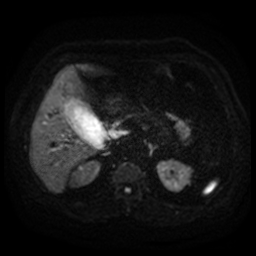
Picture 1: Axial slice of a diffusion-weighted MRI (b = 600).
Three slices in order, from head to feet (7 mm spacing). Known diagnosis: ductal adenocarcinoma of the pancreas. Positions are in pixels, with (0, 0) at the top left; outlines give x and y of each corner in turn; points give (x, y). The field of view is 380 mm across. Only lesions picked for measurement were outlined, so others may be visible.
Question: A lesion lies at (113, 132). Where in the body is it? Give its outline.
Answer: Tumor in the head of the pancreas, 34 mm in long axis; <outline>113 128 118 131 125 130 129 131 130 133 128 134 123 135 117 138 110 137 108 134 108 130</outline>.
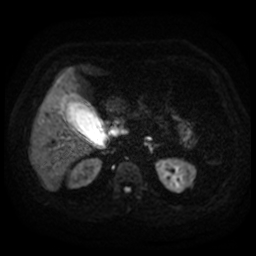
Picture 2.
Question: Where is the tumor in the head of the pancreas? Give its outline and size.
Answer: <outline>110 127 113 127 119 130 127 129 131 130 129 133 113 136 110 135 109 129</outline>, 34 × 14 mm.
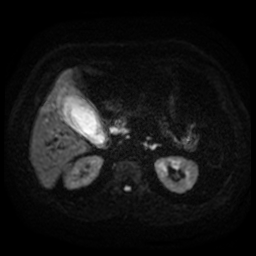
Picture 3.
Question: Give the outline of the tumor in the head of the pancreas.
Answer: <outline>111 125 116 126 118 129 126 127 133 129 128 133 122 132 115 135 112 135 110 131 110 126</outline>, 35 × 16 mm.